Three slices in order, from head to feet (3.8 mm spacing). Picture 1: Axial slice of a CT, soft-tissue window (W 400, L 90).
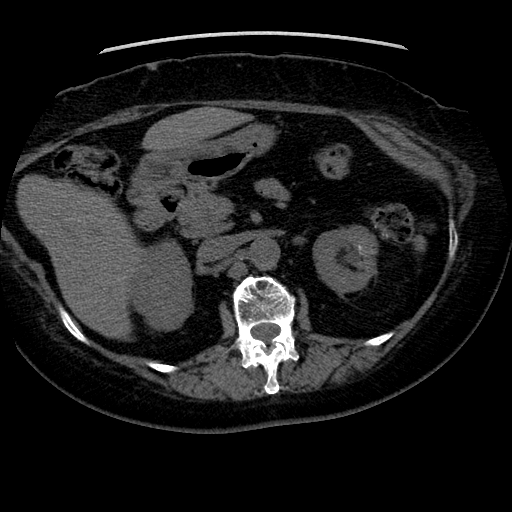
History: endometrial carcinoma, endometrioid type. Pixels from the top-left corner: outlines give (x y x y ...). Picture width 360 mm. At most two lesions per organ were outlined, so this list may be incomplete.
Selected for measurement:
- Edge of the lesion in the left kidney: 1.7 × 1.6 cm; outline (371 235 376 237 376 254 358 254 357 240 360 236)
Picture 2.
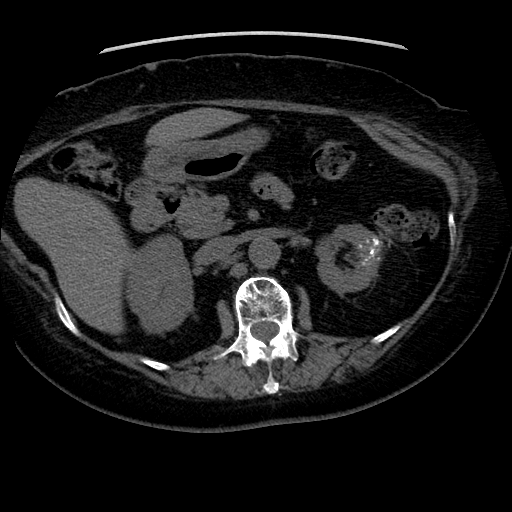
- Lesion in the left kidney: 2.6 × 2.4 cm, mean 65 HU; outline (363 231 370 231 377 233 381 238 383 246 382 255 378 261 369 265 360 265 354 262 353 257 352 244 354 237 358 233)
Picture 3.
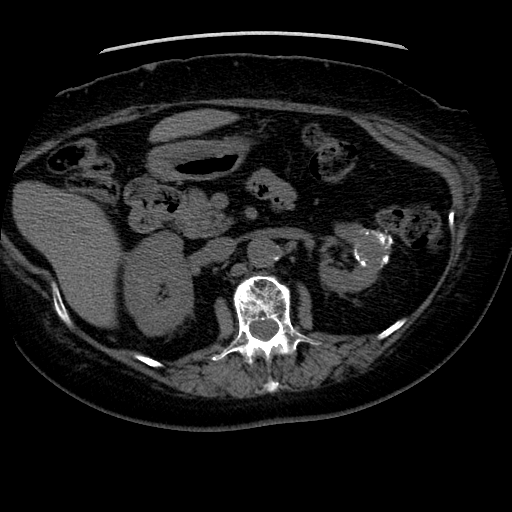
- Lesion in the left kidney: 3.1 × 3.0 cm, averaging 80 HU; outline (374 228 391 236 392 244 388 263 375 269 367 269 358 265 354 257 352 243 359 230)